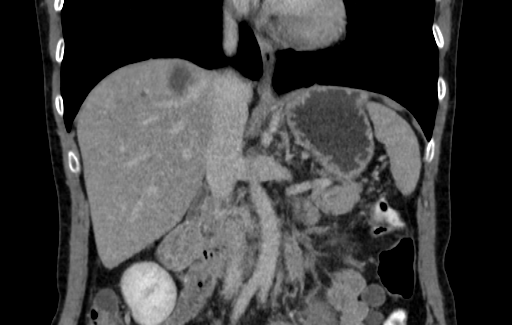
Contrast-enhanced CT, coronal reformat, soft-tissue window (W 400, L 90).
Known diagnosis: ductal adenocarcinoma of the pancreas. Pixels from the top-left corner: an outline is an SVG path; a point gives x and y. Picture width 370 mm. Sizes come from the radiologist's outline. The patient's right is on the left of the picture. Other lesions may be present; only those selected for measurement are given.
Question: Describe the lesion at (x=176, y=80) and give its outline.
Answer: Hepatic mass, 28 mm in long axis, about 45 HU; outline M178 59L194 66L196 68L194 70L197 72L196 74L199 77L197 83L193 84L188 93L170 94L167 93V91L163 87L168 70L166 68L170 62Z.